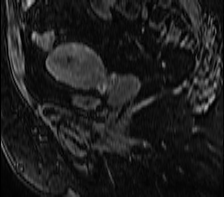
Post-contrast fat-suppressed T1-weighted MRI, sagittal reformat.
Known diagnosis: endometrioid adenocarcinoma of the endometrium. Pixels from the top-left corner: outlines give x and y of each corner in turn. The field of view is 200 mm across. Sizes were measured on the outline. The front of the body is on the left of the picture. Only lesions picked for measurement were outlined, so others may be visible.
Tumor-bearing uterus: 55 mm in long axis; <outline>63 43 87 45 101 59 104 77 88 91 60 82 46 68 46 58 54 47</outline>.